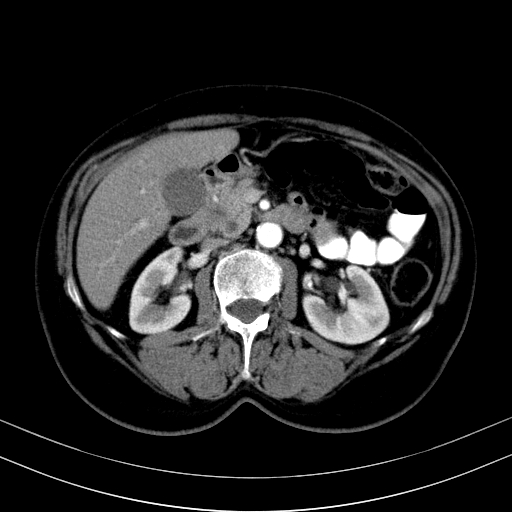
Picture 1: Contrast-enhanced CT, axial slice, soft-tissue window (W 300, L 70).
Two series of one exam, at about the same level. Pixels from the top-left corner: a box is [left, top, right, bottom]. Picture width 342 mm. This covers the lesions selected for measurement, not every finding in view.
FINDINGS: A tumor in the head of the pancreas is seen (1.5 × 1.2 cm, mean 55 HU); box [208, 203, 224, 224].
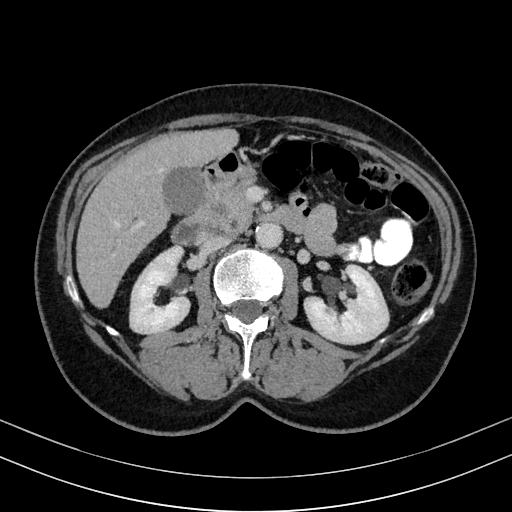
Picture 2: Axial slice of a venous-phase CT, soft-tissue window (W 350, L 50).
FINDINGS: Tumor in the head of the pancreas: 1.5 cm in long axis, averaging 50 HU; box [211, 202, 228, 219].
The tumor in the head of the pancreas measures 55 HU on picture 1 and 50 HU on picture 2 (venous phase).
IMPRESSION: The tumor in the head of the pancreas proved to be ductal adenocarcinoma of the pancreas.